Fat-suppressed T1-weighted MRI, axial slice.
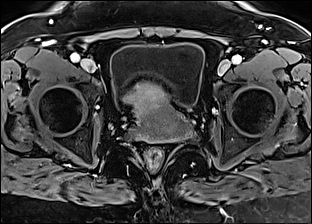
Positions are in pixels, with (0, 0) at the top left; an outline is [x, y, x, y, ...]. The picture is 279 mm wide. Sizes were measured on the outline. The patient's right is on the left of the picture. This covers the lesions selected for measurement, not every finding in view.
FINDINGS: Edge of the uterus: 32 × 26 mm; outline [139, 81, 154, 82, 163, 89, 164, 99, 156, 107, 142, 109, 135, 105, 131, 100, 130, 91, 132, 85].